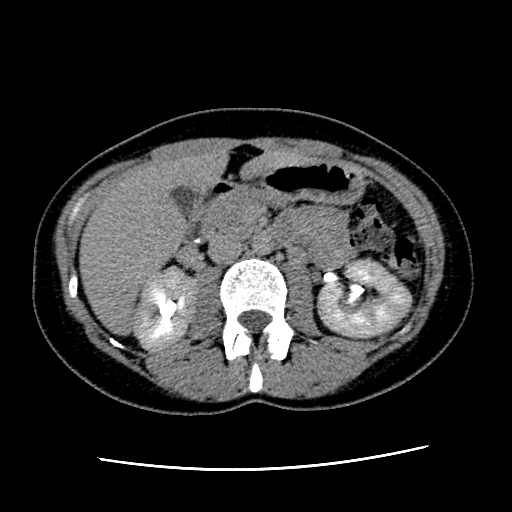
Picture 1: Axial slice of a delayed-phase CT, soft-tissue window.
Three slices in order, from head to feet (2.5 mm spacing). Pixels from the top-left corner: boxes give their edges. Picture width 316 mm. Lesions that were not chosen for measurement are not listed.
- Edge of the left renal mass: 14 mm in long axis; box (left=338, top=297, right=359, bottom=314)
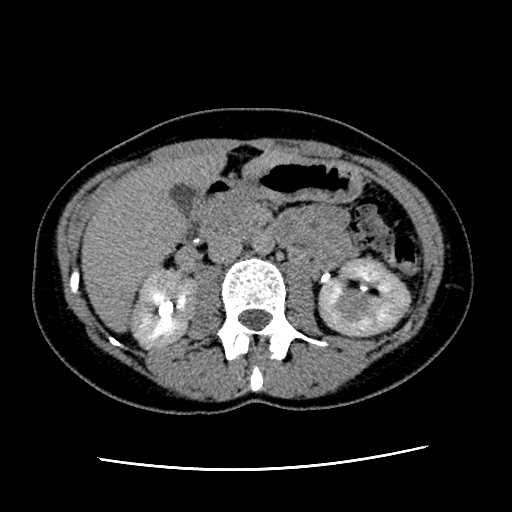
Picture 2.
- Edge of the left renal mass: 24 mm in long axis; box (left=333, top=287, right=371, bottom=322)
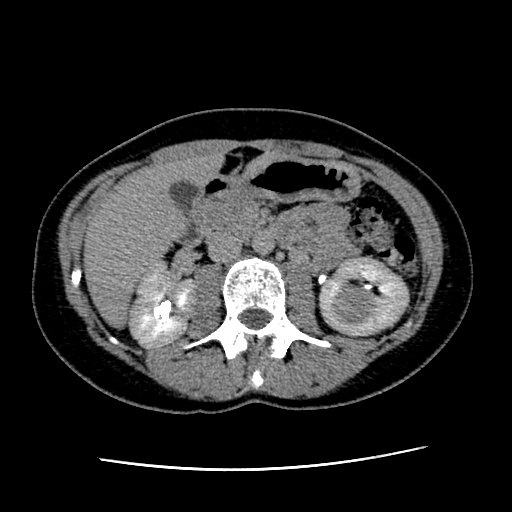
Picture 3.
- Left renal mass: 28 × 26 mm; box (left=330, top=284, right=375, bottom=325)
The left renal mass proved to be clear cell RCC.